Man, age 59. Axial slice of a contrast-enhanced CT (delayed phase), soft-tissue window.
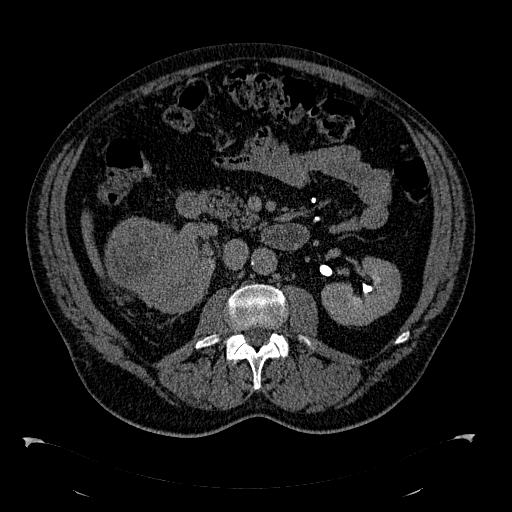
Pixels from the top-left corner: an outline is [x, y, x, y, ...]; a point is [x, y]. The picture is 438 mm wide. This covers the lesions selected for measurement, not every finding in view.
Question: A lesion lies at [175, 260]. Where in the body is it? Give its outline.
Answer: Mass in the right kidney, 96 × 66 mm; outline [130, 217, 158, 221, 169, 226, 185, 245, 212, 257, 214, 266, 209, 283, 195, 304, 179, 311, 157, 310, 149, 307, 137, 292, 110, 278, 105, 264, 108, 239, 117, 223].
The mass in the right kidney proved to be renal cell carcinoma of the clear cell type.